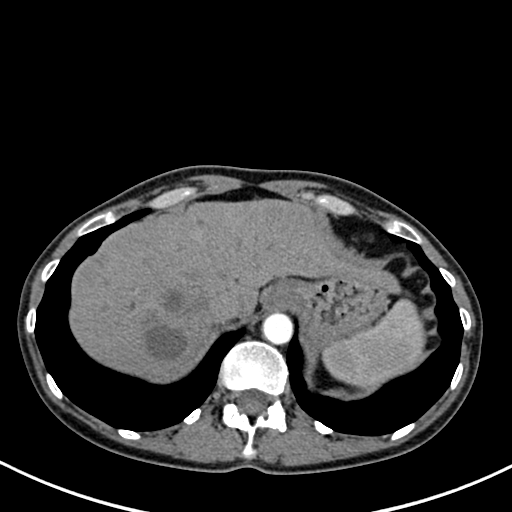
Axial slice of a contrast-enhanced CT, soft-tissue window.
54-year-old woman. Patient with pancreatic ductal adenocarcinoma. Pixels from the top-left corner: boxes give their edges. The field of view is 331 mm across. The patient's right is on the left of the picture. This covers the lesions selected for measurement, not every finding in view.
[{"finding": "hepatic mass (no. 1)", "details": "42 × 30 mm", "box": "(left=135, top=310, right=193, bottom=366)"}, {"finding": "hepatic mass (no. 2)", "details": "30 × 26 mm", "box": "(left=162, top=278, right=206, bottom=317)"}]